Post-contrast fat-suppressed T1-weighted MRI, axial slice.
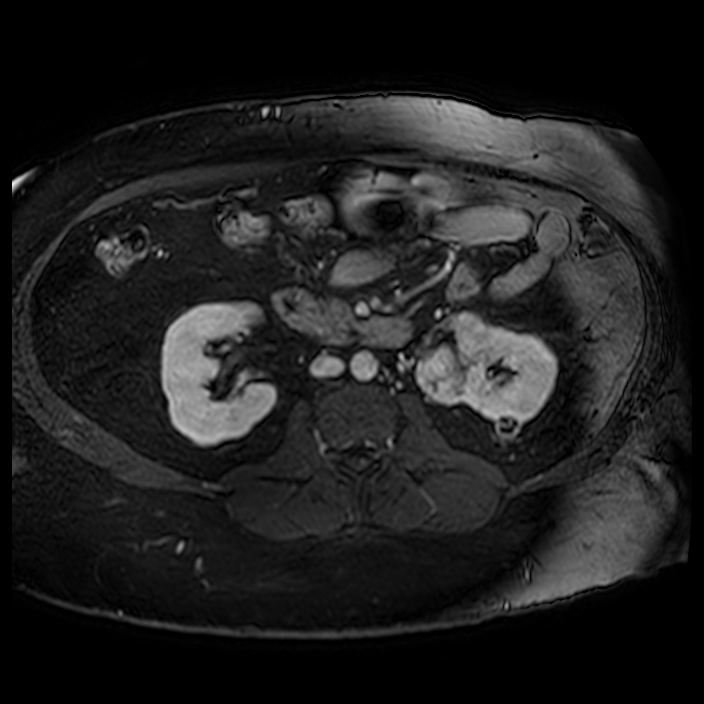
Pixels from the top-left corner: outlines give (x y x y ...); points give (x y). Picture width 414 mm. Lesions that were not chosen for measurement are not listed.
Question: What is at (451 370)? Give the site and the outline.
Answer: Mass in the left kidney, 57 mm in long axis; outline (458 313 473 314 482 320 486 330 486 347 478 370 468 390 459 398 448 403 433 402 421 392 417 382 416 359 418 351 429 334 444 319).
Pathology of the mass in the left kidney: renal cell carcinoma of the clear cell type.